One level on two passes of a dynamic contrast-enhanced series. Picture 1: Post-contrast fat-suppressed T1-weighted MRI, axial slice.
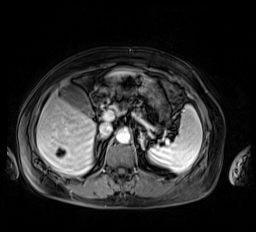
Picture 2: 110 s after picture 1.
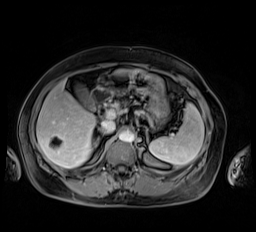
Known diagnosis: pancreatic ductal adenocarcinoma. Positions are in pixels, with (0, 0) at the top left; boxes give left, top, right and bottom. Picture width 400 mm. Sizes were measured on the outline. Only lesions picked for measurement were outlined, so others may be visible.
Hepatic lesion: 2.2 cm in long axis; <box>49 136 62 147</box>.